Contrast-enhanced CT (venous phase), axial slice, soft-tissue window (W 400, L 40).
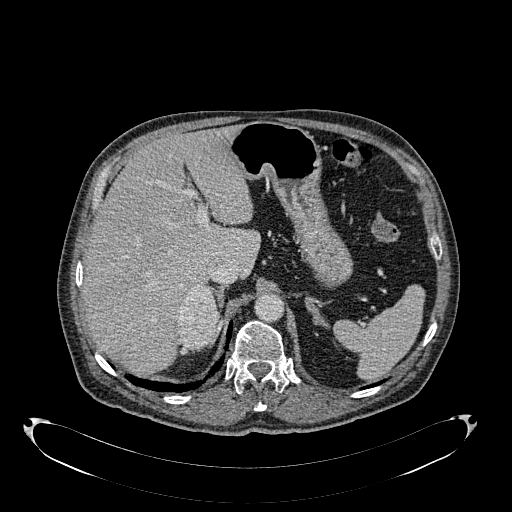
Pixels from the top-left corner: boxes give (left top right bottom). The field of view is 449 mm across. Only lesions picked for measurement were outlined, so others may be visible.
[{"finding": "right renal mass", "details": "5.7 × 3.7 cm, mean 115 HU", "box": "(175 286 217 349)"}]
Tissue diagnosis of the right renal mass: clear cell renal cell carcinoma.